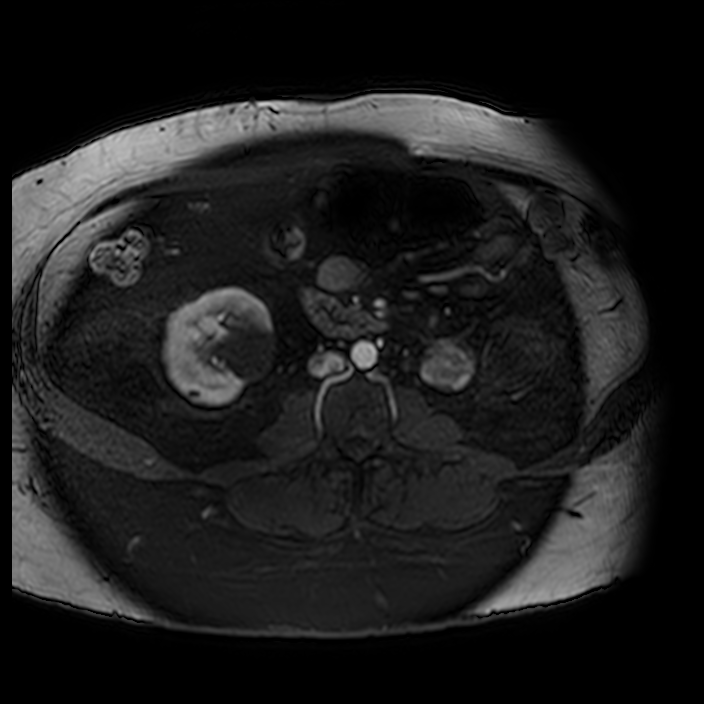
Picture 1: Axial slice of a post-contrast fat-suppressed T1-weighted MRI.
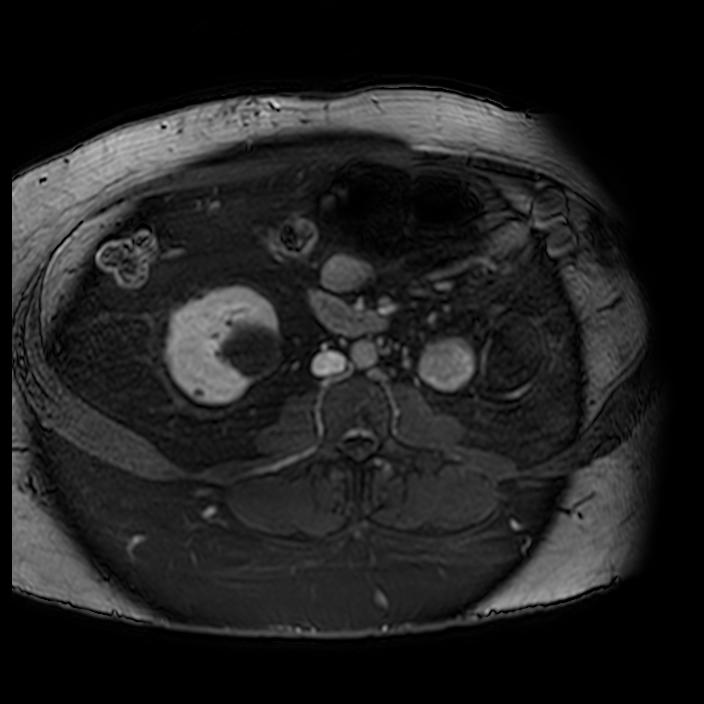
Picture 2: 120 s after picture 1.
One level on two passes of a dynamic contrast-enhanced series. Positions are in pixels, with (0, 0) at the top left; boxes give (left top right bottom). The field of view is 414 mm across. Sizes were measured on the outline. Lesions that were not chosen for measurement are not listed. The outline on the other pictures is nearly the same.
A tumor in the left kidney is seen (3.5 cm in long axis); box (419 336 474 390).
Compared with picture 1, the tumor in the left kidney has a signal of 1.4× on picture 2.
Pathology of the tumor in the left kidney: clear cell renal cell carcinoma.